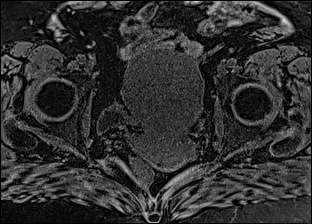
Picture 1: Post-contrast fat-suppressed T1-weighted MRI, axial slice.
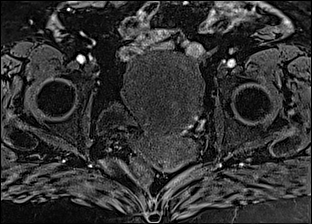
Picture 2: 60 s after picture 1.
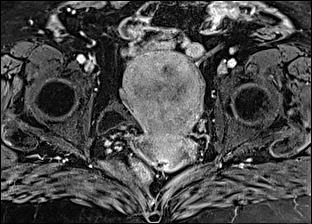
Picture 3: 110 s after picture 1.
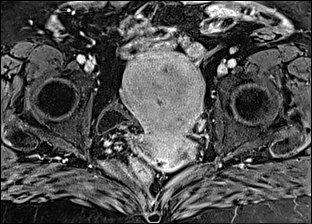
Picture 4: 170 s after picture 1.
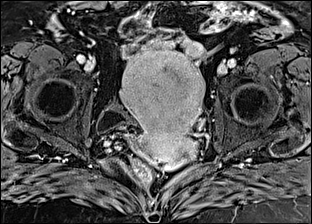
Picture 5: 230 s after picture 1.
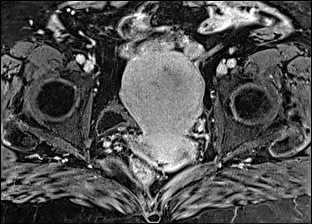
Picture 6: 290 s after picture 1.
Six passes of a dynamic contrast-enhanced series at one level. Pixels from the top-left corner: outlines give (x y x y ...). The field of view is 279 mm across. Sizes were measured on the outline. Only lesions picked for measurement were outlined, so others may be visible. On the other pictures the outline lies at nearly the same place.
- Uterus (wall and tumor together): 108 mm in long axis; outline (173 51 190 58 204 85 201 111 188 131 189 137 196 145 196 154 191 162 175 169 158 168 127 145 127 138 140 133 141 128 120 99 123 72 131 58 149 52)